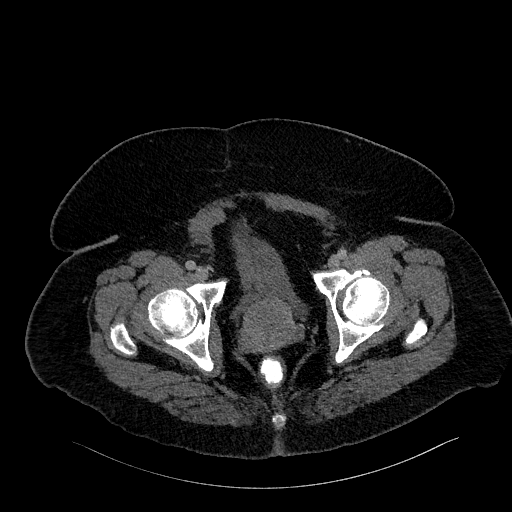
Picture 1: CT, axial slice, soft-tissue window.
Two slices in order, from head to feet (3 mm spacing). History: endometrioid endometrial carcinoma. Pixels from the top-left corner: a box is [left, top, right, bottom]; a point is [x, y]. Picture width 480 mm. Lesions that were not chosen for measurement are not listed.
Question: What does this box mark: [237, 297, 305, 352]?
Answer: Uterus, 6.6 × 5.1 cm.
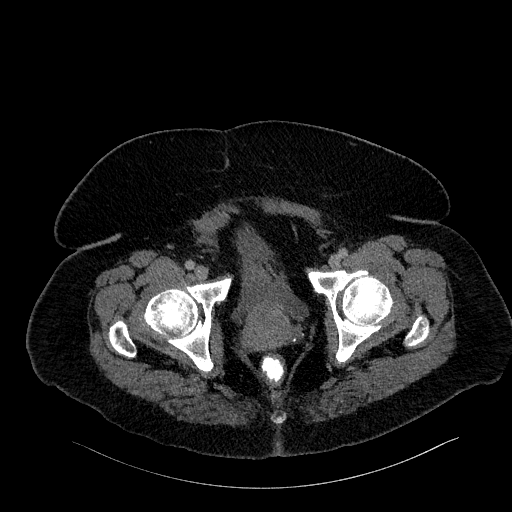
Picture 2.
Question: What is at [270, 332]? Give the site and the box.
Answer: Outer part of the uterus, 5.8 cm in long axis; box [241, 302, 301, 351].